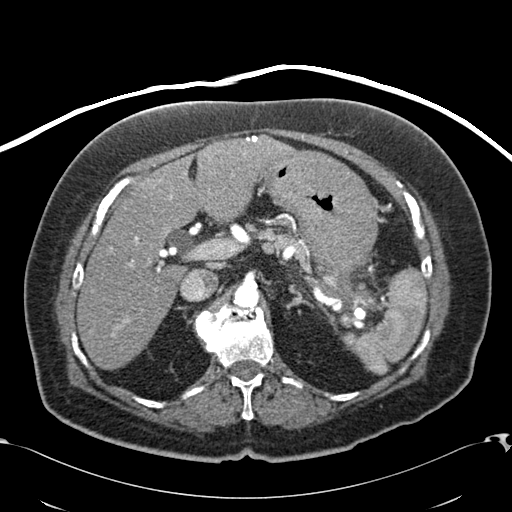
Picture 1: Axial slice of a contrast-enhanced CT, soft-tissue window (W 400, L 40).
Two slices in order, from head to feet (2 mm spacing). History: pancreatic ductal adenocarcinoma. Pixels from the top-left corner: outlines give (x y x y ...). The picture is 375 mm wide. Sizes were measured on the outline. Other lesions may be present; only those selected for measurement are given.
FINDINGS: Mass in the tail of the pancreas: 3.6 × 2.0 cm, averaging 50 HU; outline (346 275 353 285 353 290 365 290 367 293 366 298 363 299 357 295 353 299 353 307 345 309 340 299 323 295 320 282 325 281 337 288 338 278).
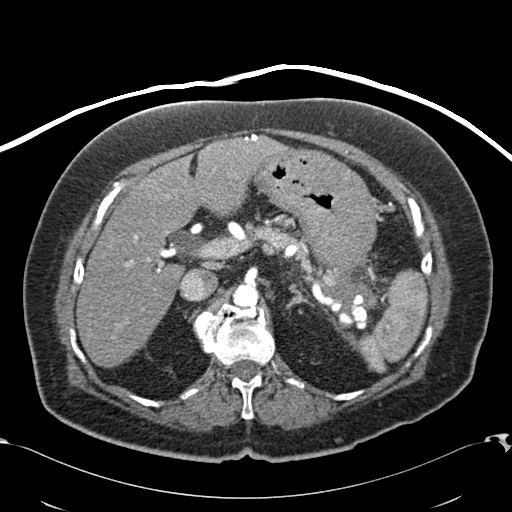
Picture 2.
FINDINGS: A mass in the tail of the pancreas is seen (3.6 × 2.6 cm, averaging 55 HU); outline (345 271 350 272 350 280 354 285 368 292 368 299 366 302 363 302 361 295 356 295 349 311 346 313 342 310 341 300 324 296 321 292 322 285 333 287 336 284 337 275).